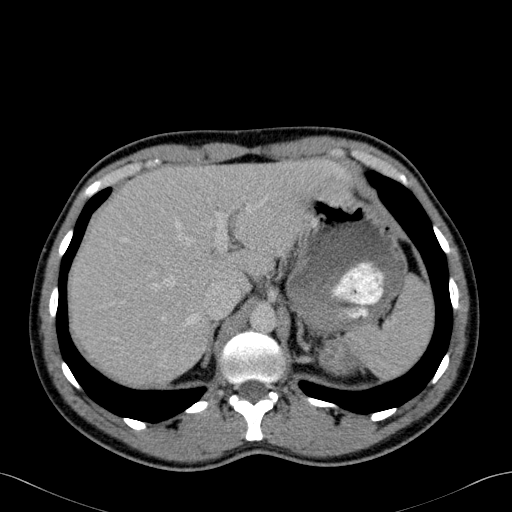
Picture 1: Axial slice of a CT, soft-tissue window.
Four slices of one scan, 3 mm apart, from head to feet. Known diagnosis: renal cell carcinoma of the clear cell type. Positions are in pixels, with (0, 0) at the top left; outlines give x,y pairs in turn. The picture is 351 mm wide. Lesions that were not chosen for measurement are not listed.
Measured lesion: The picture shows the edge of the mass in the left kidney, 30 × 27 mm; outline (336,338,350,339,355,345,359,358,358,366,355,372,348,375,337,375,325,371,319,360,319,353,323,342).
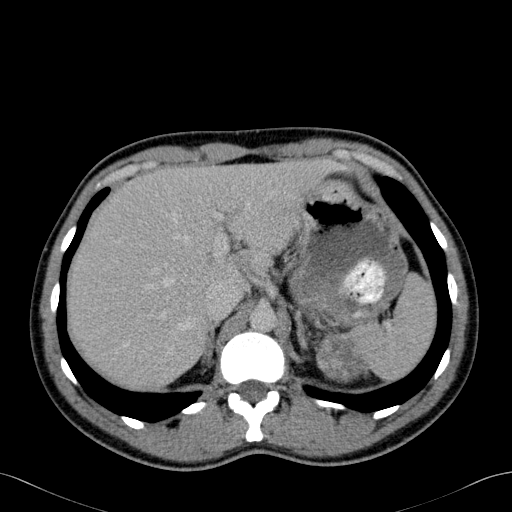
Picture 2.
Outer part of the mass in the left kidney: 36 mm in long axis; outline (348,333,354,335,358,341,364,356,365,365,362,374,356,379,350,381,335,381,328,377,319,368,316,361,317,352,322,339,330,334).
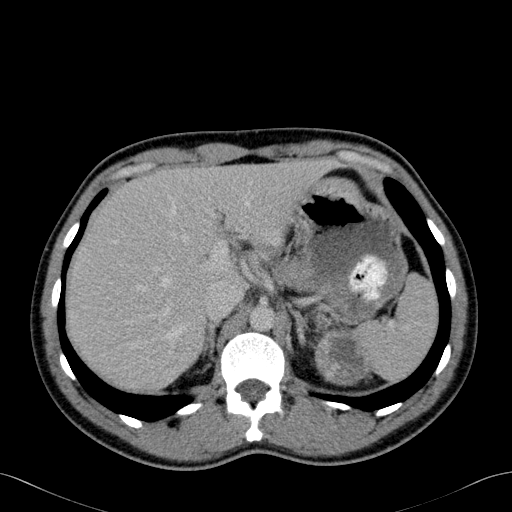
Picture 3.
The outer part of the mass in the left kidney is seen (55 × 37 mm); outline (318,313,329,318,335,327,353,329,363,340,368,355,368,368,360,381,347,385,334,384,326,381,317,369,315,352,321,334,314,320).
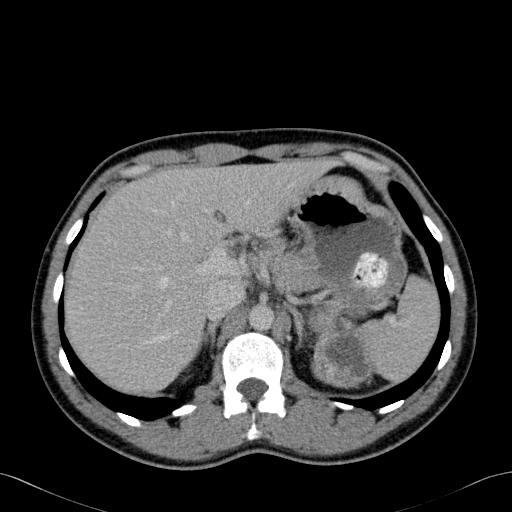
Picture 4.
Mass in the left kidney: 62 mm in long axis; outline (316,306,328,307,363,329,372,353,372,367,368,377,361,383,341,387,314,376,311,371,311,363,317,339,307,324,307,314,310,309).